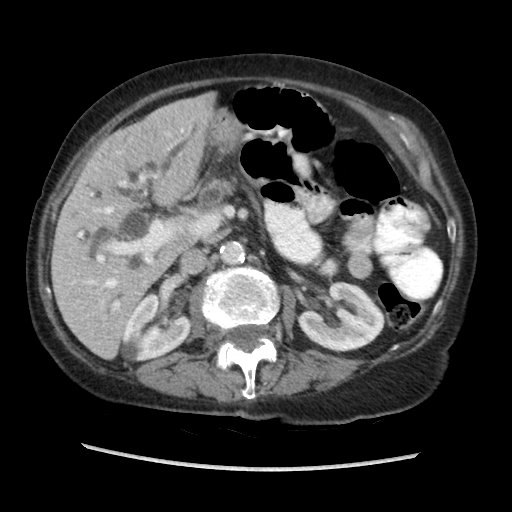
Picture 1: Contrast-enhanced CT, axial slice, soft-tissue window (W 400, L 50).
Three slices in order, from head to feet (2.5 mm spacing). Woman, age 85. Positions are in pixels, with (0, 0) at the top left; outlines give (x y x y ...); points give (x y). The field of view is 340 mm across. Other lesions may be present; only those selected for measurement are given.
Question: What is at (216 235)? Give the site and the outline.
Answer: Retroperitoneal lymph node, 8 mm in short axis, mean 100 HU; outline (228 228 232 230 227 237 213 245 207 245 204 243 204 237 209 233 218 233).
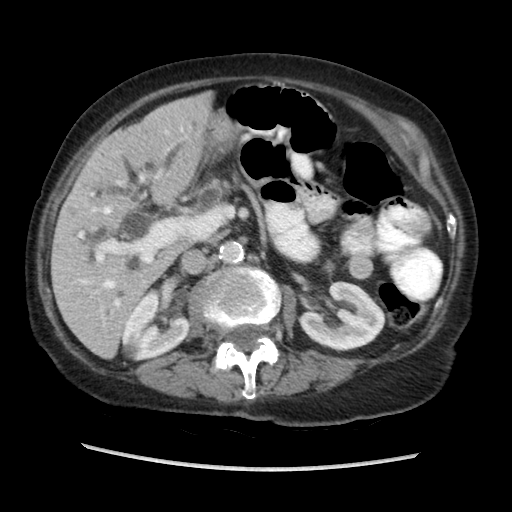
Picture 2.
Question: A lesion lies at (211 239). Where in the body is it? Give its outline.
Answer: Retroperitoneal lymph node, 18 × 7 mm, about 90 HU; outline (227 229 229 230 229 234 214 243 208 243 205 241 205 237 208 234).
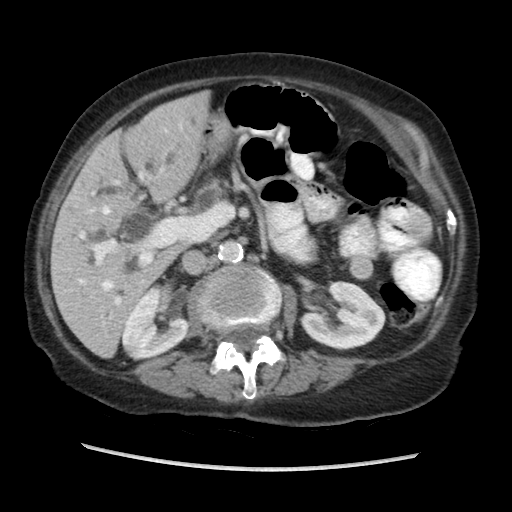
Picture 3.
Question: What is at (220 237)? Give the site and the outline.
Answer: Retroperitoneal lymph node, 6 mm in short axis, mean 45 HU; outline (226 230 227 231 227 233 223 238 218 240 209 241 207 239 207 235 212 233).